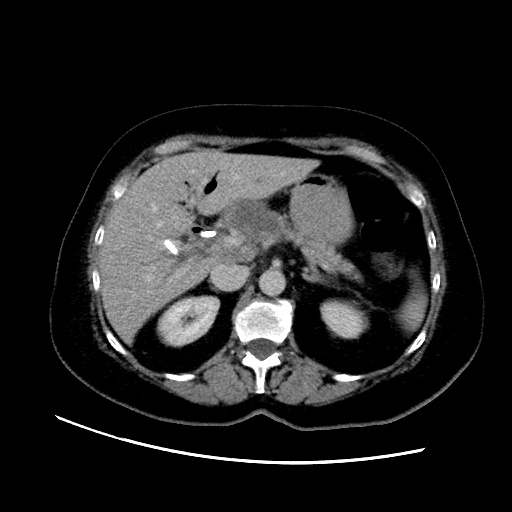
Axial slice of a contrast-enhanced CT, soft-tissue window.
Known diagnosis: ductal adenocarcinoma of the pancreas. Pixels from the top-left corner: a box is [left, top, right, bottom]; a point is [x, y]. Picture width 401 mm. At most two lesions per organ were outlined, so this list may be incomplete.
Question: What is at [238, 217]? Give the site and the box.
Answer: Peripancreatic lymph node, 49 × 30 mm; box [223, 198, 283, 240].